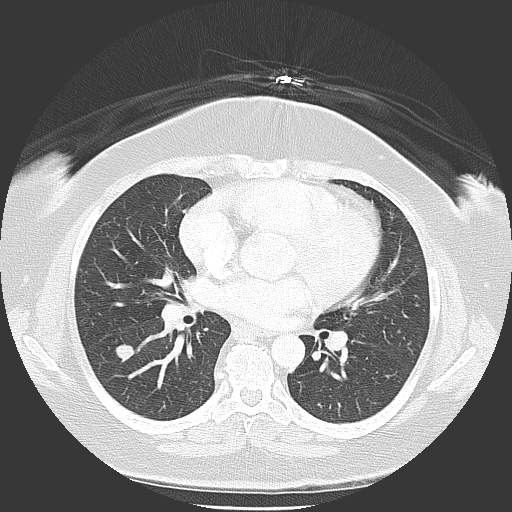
CT, axial slice through the chest, lung window.
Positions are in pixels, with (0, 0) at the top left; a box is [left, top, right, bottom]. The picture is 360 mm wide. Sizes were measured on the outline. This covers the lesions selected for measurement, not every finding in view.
Measured lesion:
- Right lung metastasis: 13 mm in long axis; box [116, 345, 133, 358]